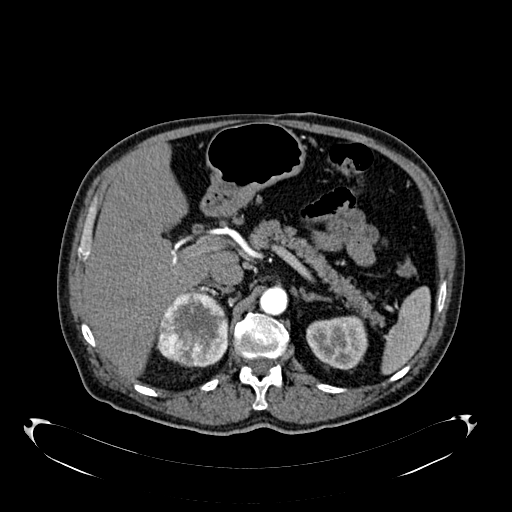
Picture 1: Contrast-enhanced CT (arterial phase), axial slice, soft-tissue window (W 350, L 50), mean of 3 thin slices.
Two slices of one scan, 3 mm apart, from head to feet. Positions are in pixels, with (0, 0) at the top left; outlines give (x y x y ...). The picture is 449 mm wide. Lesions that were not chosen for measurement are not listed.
FINDINGS: The picture shows a mass in the right kidney, 6.8 × 6.4 cm; outline (182 294 207 294 224 312 227 344 218 361 203 366 186 366 171 361 160 352 158 336 161 321 171 302).
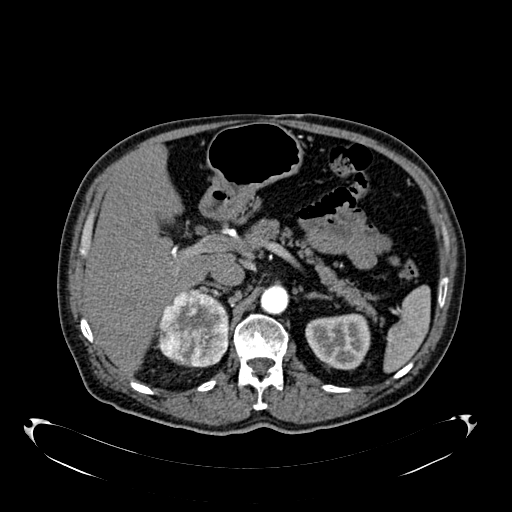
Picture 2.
FINDINGS: The picture shows a mass in the right kidney, 6.9 cm in long axis; outline (187 291 200 291 213 297 221 304 227 316 227 347 218 362 208 366 194 367 176 363 160 349 160 326 164 311 174 297).
IMPRESSION: Tissue diagnosis of the mass in the right kidney: renal cell carcinoma of the clear cell type.